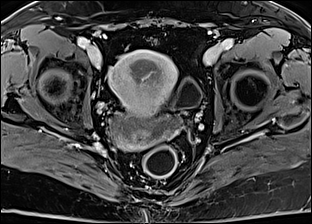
Picture 1: Post-contrast fat-suppressed T1-weighted MRI, axial slice.
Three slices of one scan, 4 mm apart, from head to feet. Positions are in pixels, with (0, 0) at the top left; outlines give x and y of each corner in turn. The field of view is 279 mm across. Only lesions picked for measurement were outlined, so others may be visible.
[{"finding": "tumor-bearing uterus", "details": "6.3 × 6.2 cm", "outline": "<outline>138 49 155 51 166 56 177 69 177 81 167 101 152 115 145 118 137 118 129 115 113 93 108 78 108 69 117 63 120 55</outline>"}]
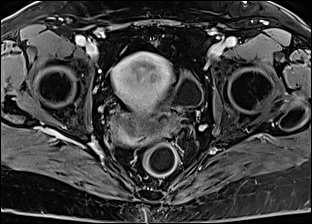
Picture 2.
[{"finding": "tumor-bearing uterus", "details": "5.8 × 5.7 cm", "outline": "<outline>143 51 167 59 172 65 174 79 152 112 141 115 119 98 113 87 111 73 120 61</outline>"}]
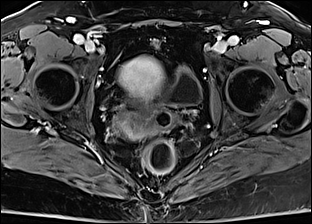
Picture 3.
[{"finding": "uterus", "details": "4.6 × 4.5 cm", "outline": "<outline>142 54 150 54 161 60 166 76 164 89 147 105 129 96 120 88 116 78 119 66</outline>"}]
Pathology of the tumor in the uterus: endometrial carcinoma, endometrioid type.